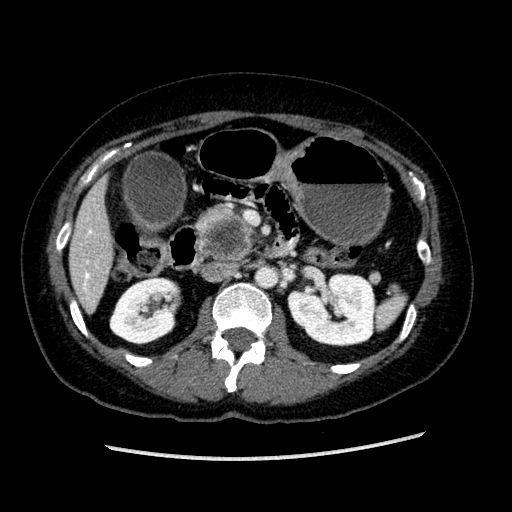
TECHNIQUE: Venous-phase CT, axial slice, soft-tissue window (W 400, L 90).
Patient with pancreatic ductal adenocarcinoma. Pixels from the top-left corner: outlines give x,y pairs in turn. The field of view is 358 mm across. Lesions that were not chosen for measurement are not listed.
FINDINGS: The picture shows a mass in the head of the pancreas, 3.0 cm in long axis, about 35 HU; outline (237,219,241,223,245,235,246,242,244,250,231,256,215,254,207,249,206,244,208,232,216,223).